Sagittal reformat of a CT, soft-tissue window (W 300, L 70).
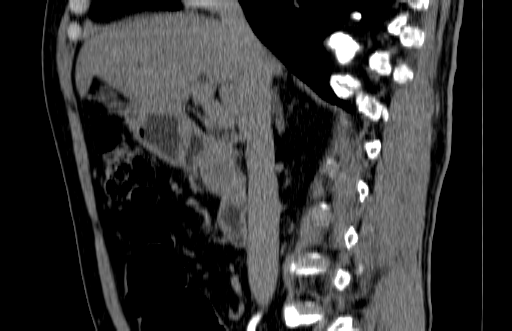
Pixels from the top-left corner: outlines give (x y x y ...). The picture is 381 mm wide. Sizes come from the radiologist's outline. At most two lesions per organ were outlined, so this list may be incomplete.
[{"finding": "tumor in the head of the pancreas", "details": "2.3 × 2.0 cm", "outline": "(215 159 218 159 219 161 224 161 227 164 230 164 231 167 229 170 230 177 228 182 219 186 218 187 214 187 207 182 202 174 202 171 205 167 208 166 210 162 214 160)"}]
Tissue diagnosis of the tumor in the head of the pancreas: ductal adenocarcinoma of the pancreas.